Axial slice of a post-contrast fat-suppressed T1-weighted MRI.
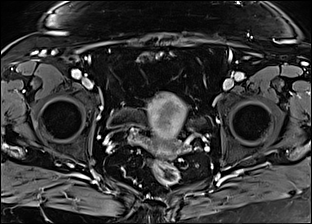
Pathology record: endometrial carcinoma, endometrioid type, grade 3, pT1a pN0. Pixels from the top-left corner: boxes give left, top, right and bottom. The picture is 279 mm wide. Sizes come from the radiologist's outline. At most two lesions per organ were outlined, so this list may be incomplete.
[{"finding": "endometrial mass", "details": "33 mm in long axis", "box": "<box>154 99 181 134</box>"}]